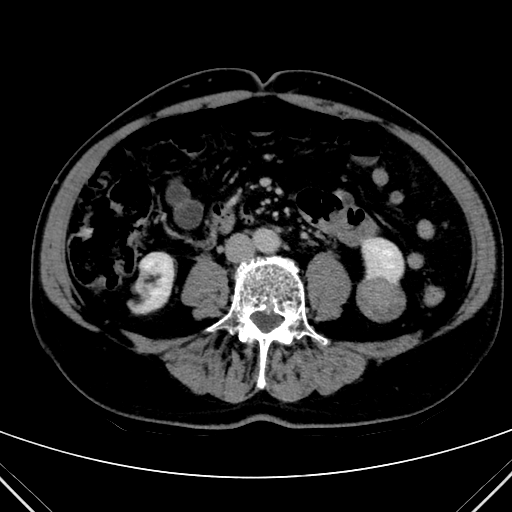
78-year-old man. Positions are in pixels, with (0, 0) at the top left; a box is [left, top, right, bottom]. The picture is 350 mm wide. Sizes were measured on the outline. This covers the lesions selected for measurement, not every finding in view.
- Tumor in the left kidney: 36 mm in long axis; box [356, 276, 405, 322]
Tissue diagnosis of the tumor in the left kidney: clear cell renal cell carcinoma.
Axial slice of a contrast-enhanced CT, soft-tissue window, mean of 3 thin slices.